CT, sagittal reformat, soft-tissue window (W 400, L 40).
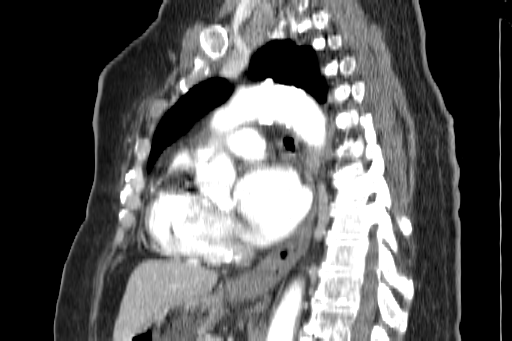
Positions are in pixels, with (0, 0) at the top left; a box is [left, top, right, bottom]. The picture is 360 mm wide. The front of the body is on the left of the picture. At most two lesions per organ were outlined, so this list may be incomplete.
[{"finding": "outer part of the left cervical lymph node (no. 1)", "details": "9 mm in short axis", "box": "[245, 32, 265, 45]"}, {"finding": "left cervical lymph node (no. 2)", "details": "22 × 13 mm, mean 75 HU", "box": "[252, 4, 272, 31]"}]